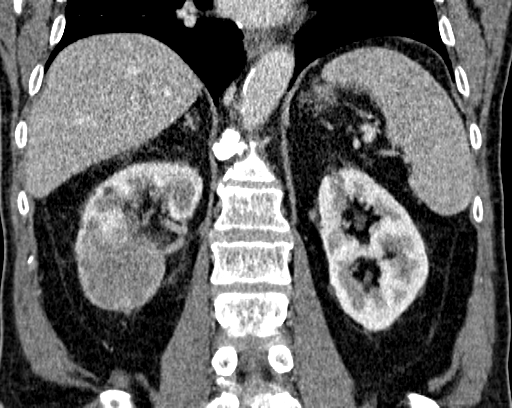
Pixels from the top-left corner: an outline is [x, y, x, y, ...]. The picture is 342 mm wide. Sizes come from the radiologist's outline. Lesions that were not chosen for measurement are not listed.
FINDINGS: The outlined region in the right kidney is seen (68 × 61 mm); outline [135, 216, 141, 221, 136, 231, 158, 239, 164, 252, 160, 256, 167, 257, 164, 261, 161, 281, 155, 294, 140, 306, 124, 312, 100, 308, 89, 299, 81, 287, 77, 272, 76, 241, 79, 230, 93, 217].
IMPRESSION: Tissue diagnosis of the tumor in the right kidney: clear cell RCC.
Coronal reformat of a venous-phase CT, soft-tissue window.